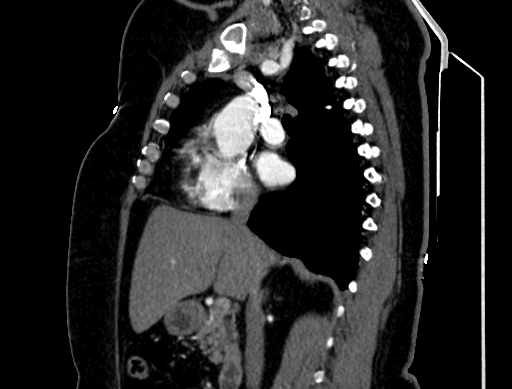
TECHNIQUE: Contrast-enhanced CT (arterial phase), sagittal reformat, soft-tissue window (W 400, L 90).
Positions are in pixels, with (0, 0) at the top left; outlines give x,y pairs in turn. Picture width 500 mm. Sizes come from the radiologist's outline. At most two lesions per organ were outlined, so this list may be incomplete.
FINDINGS: Thyroid mass: 58 × 36 mm, mean 25 HU; outline (269,7,274,11,280,25,279,35,277,36,281,38,276,56,258,63,251,63,245,56,246,21,250,11).